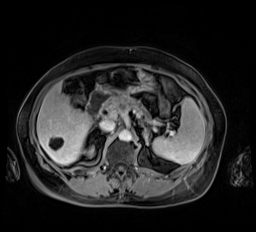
Axial slice of a post-contrast fat-suppressed T1-weighted MRI.
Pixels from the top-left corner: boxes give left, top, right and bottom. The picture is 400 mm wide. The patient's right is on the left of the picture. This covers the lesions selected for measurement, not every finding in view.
Lesions selected for measurement: A hepatic lesion is seen (2.6 × 2.3 cm); <box>48 137 63 150</box>. The picture shows a lesion in the left adrenal gland, 1.6 × 1.0 cm; <box>143 128 149 137</box>.